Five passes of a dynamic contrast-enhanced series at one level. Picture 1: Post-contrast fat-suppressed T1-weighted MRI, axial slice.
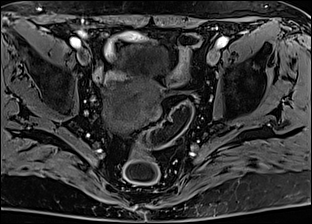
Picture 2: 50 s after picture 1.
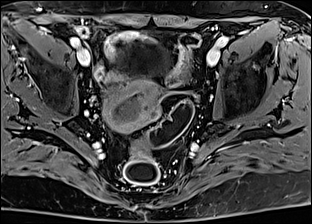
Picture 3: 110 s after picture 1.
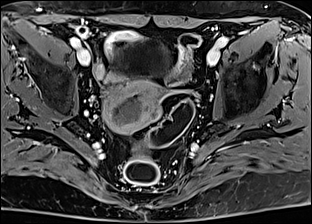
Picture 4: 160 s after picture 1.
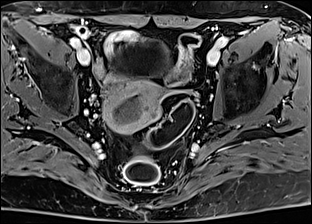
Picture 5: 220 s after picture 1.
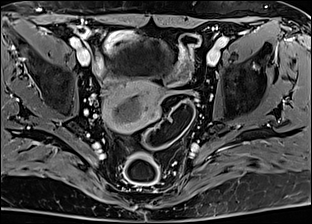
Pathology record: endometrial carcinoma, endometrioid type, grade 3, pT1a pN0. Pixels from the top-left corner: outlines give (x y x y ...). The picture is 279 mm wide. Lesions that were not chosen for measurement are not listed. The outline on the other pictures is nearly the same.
The picture shows the tumor-bearing uterus, 56 × 41 mm; outline (129 81 143 81 155 86 159 98 152 116 146 123 127 132 119 132 107 126 103 117 104 103 108 95 120 85).
Signal of the tumor-bearing uterus, relative to picture 1: 1.7× on picture 2, 1.8× on picture 3, 1.8× on picture 4 and 1.9× on picture 5.